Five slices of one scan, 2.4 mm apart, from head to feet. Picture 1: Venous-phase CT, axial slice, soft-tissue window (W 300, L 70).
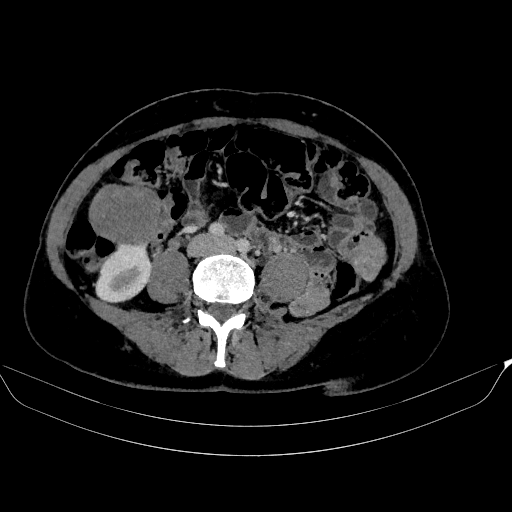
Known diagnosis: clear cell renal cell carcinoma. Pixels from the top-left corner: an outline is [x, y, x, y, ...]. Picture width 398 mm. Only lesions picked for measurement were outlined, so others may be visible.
- Right renal mass: 57 mm in long axis, mean 45 HU; outline [109, 185, 142, 187, 158, 195, 160, 211, 154, 229, 147, 240, 139, 243, 123, 243, 96, 233, 89, 212, 94, 197, 101, 188]
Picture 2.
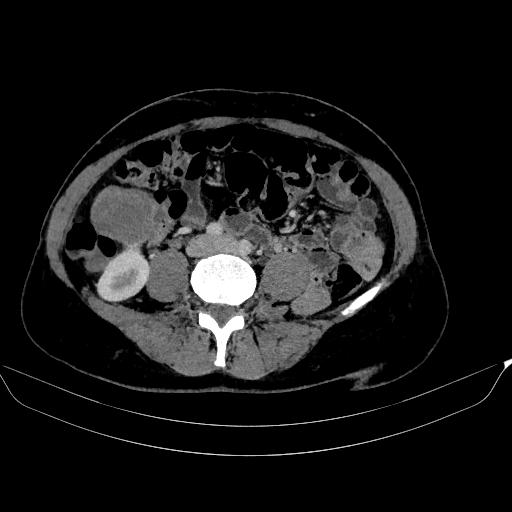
- Right renal mass: 52 × 45 mm, about 45 HU; outline [114, 186, 151, 195, 156, 212, 150, 232, 144, 240, 124, 241, 96, 231, 90, 214, 94, 200, 101, 190]
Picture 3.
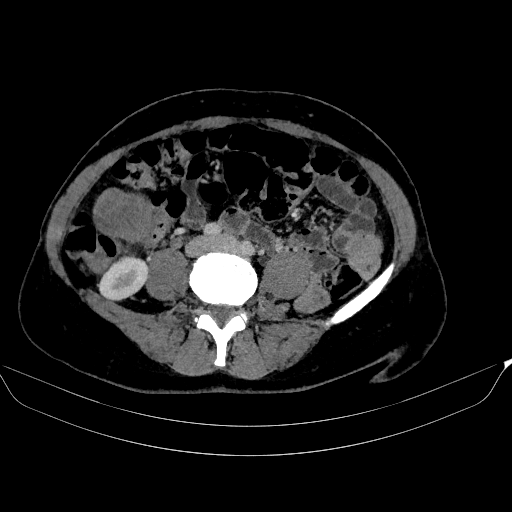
- Outer part of the right renal mass: 48 × 41 mm; outline [108, 189, 115, 189, 142, 196, 148, 200, 151, 207, 151, 218, 144, 237, 138, 241, 131, 241, 107, 233, 96, 226, 93, 218, 93, 209, 101, 193]
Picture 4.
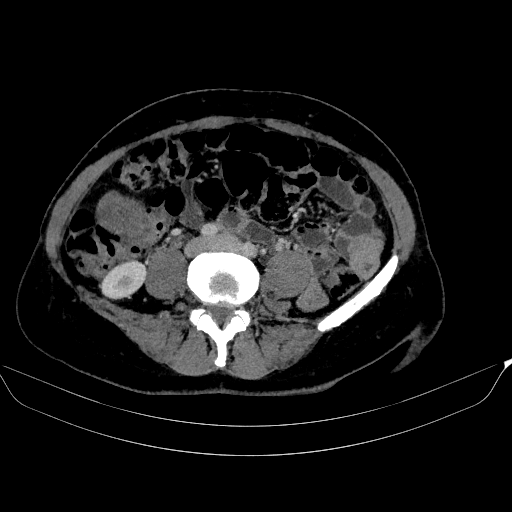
- Outer part of the right renal mass: 41 mm in long axis; outline [108, 192, 114, 192, 141, 203, 145, 219, 141, 232, 134, 236, 116, 233, 100, 224, 97, 220, 96, 208, 100, 197]
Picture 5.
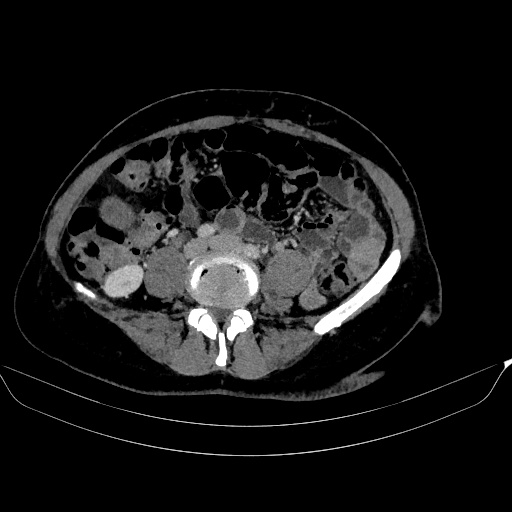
- Edge of the right renal mass: 30 × 21 mm; outline [108, 196, 115, 196, 131, 206, 134, 211, 134, 218, 130, 225, 120, 228, 106, 223, 100, 215, 100, 206, 102, 199]